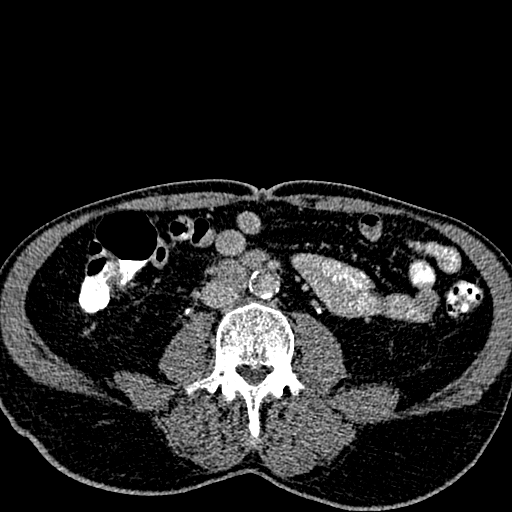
Picture 1: Delayed-phase CT, axial slice, soft-tissue window.
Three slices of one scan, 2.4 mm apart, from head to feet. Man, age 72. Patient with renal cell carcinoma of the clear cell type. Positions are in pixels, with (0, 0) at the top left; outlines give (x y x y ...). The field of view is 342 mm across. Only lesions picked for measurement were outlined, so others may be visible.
Measured lesion:
- Para-aortic lymph node: 2.6 × 1.8 cm; outline (224 259 234 259 240 263 246 272 248 280 248 286 245 290 239 291 232 285 220 279 216 275 215 272 216 268 221 260)
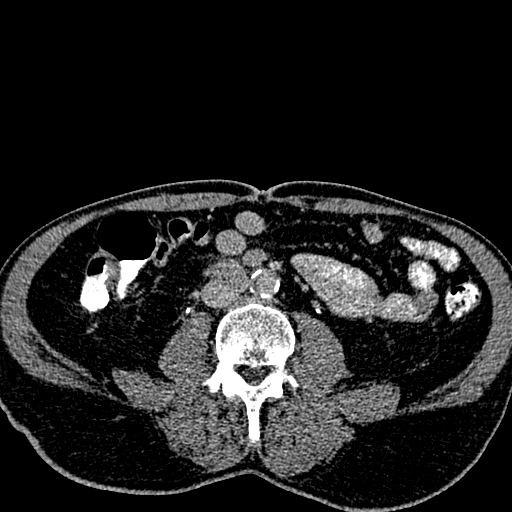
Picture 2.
- Para-aortic lymph node: 1.6 cm in short axis; outline (221 258 229 258 237 262 243 268 248 280 248 284 246 290 243 291 235 291 224 281 211 277 210 273 210 266 216 260)
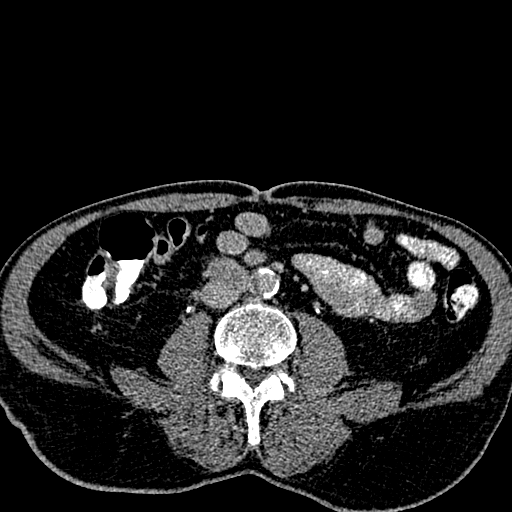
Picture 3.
- Para-aortic lymph node: 1.8 cm in short axis; outline (218 256 225 256 239 263 248 276 245 291 234 291 222 281 215 279 209 269 210 261)